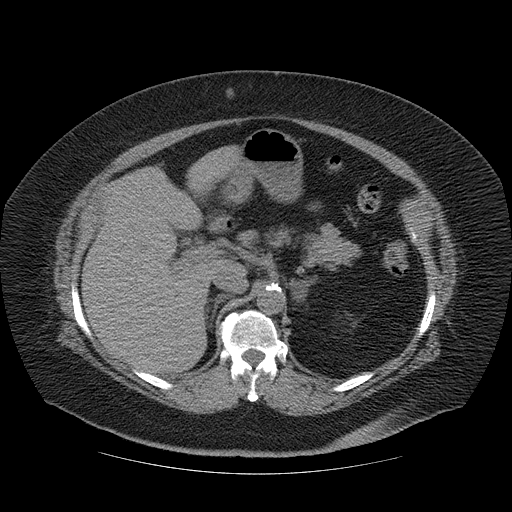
Axial slice of a CT, soft-tissue window.
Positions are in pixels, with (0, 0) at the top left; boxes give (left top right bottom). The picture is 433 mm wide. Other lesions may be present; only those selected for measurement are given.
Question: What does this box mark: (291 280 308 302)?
Answer: Lesion in the left adrenal gland, 20 × 15 mm.